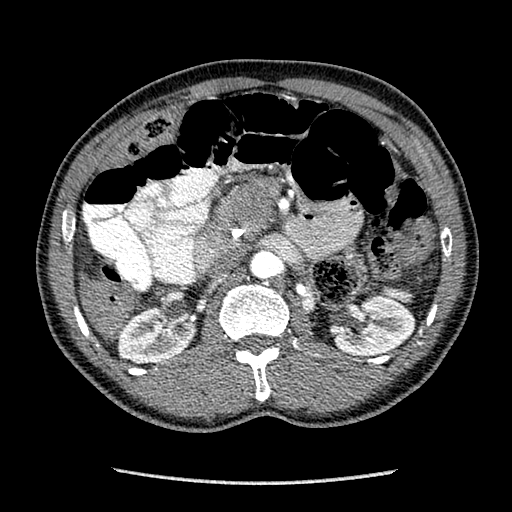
Axial slice of a contrast-enhanced CT, soft-tissue window (W 350, L 50), mean of 3 thin slices.
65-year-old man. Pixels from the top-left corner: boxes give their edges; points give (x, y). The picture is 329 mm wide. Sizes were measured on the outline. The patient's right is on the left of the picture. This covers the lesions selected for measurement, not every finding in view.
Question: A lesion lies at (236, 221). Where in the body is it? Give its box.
Answer: Tumor in the pancreas, 43 × 34 mm, averaging 105 HU; box (left=218, top=181, right=277, bottom=243).